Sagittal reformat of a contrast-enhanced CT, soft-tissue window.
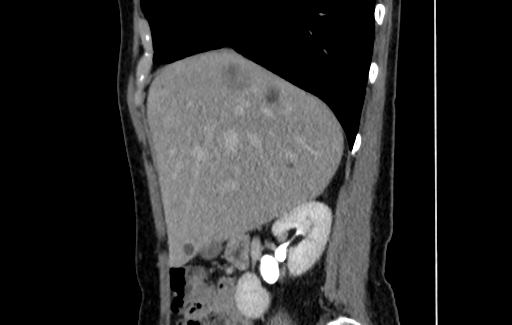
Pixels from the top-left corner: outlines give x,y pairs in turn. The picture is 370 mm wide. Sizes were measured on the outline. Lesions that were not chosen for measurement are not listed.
- Hepatic mass: 26 × 24 mm; outline (236,60,249,68,245,69,247,72,247,76,250,78,249,79,253,82,250,84,252,88,246,91,246,93,228,94,223,89,222,83,221,82,223,76,221,72,223,66,231,61)
- Hepatic lesion: 18 mm in long axis; outline (270,83,276,83,280,86,279,93,282,97,278,103,273,105,267,104,261,100,262,94)